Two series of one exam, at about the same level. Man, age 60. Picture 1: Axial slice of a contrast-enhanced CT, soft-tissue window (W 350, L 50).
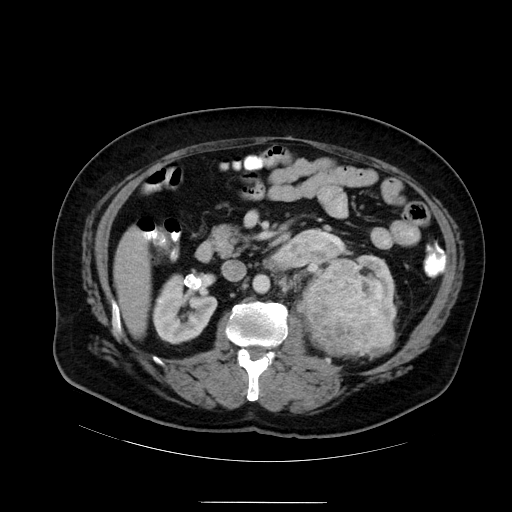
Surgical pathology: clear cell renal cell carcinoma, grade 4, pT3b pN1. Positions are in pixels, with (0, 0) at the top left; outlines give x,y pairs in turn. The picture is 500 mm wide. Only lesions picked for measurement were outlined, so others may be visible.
FINDINGS:
1. Venous tumor thrombus: 80 × 41 mm, averaging 110 HU; outline (319,229,332,233,343,242,342,251,320,263,314,271,307,270,307,263,286,269,268,268,265,263,273,251,305,230).
2. A left renal mass is seen (104 × 88 mm, about 100 HU); outline (337,259,348,259,356,263,361,274,377,279,383,284,395,310,393,342,383,354,336,356,315,346,304,320,302,304,308,284,319,269).
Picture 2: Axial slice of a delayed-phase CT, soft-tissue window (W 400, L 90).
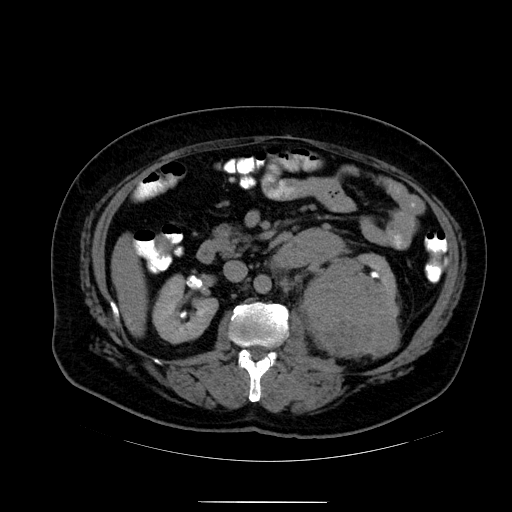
FINDINGS:
1. Venous tumor thrombus: 76 mm in long axis, averaging 65 HU; outline (311,228,335,234,347,246,346,252,326,262,316,272,301,265,278,270,272,266,273,255,297,233).
2. Left renal mass: 108 × 86 mm, averaging 65 HU; outline (343,257,356,261,364,273,388,289,398,308,396,322,399,344,396,350,377,357,367,353,341,357,327,353,315,344,302,319,302,296,308,283,334,259).
The left renal mass measures 100 HU on picture 1 and 65 HU on picture 2 (delayed phase).